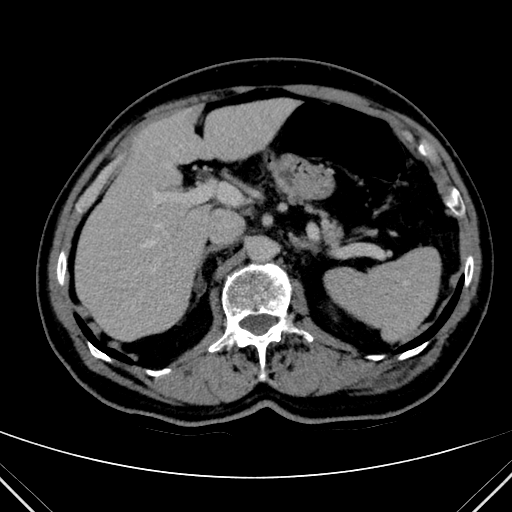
Picture 1: Axial slice of a contrast-enhanced CT, soft-tissue window (W 300, L 70), mean of 3 thin slices.
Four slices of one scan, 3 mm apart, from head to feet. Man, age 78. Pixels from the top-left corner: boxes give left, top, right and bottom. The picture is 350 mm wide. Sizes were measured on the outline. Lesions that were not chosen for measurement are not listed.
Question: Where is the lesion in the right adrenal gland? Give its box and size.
Answer: <box>194 278 205 295</box>, 12 × 8 mm, about 5 HU.
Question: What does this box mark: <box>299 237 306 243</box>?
Answer: Outer part of the lesion in the left adrenal gland, 6 × 5 mm.
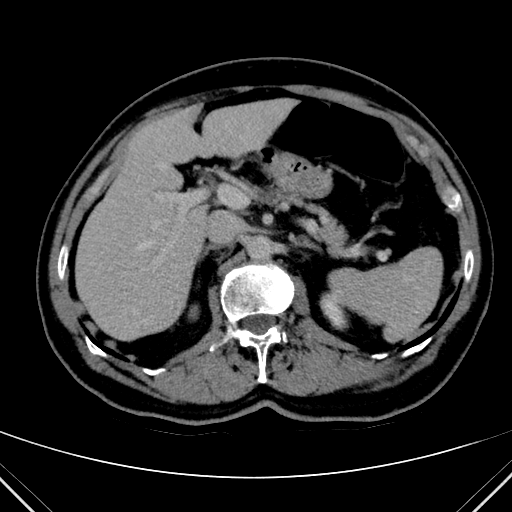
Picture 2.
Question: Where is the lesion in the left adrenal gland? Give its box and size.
Answer: <box>295 235 308 245</box>, 10 mm in long axis, mean 25 HU.
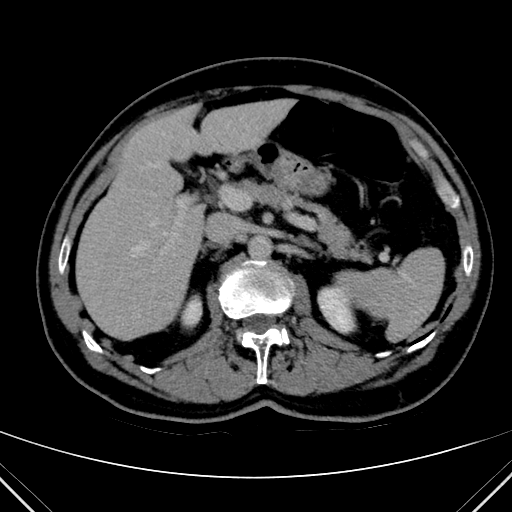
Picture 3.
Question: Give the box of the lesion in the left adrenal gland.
Answer: <box>295 234 309 246</box>, 11 × 8 mm, mean 35 HU.
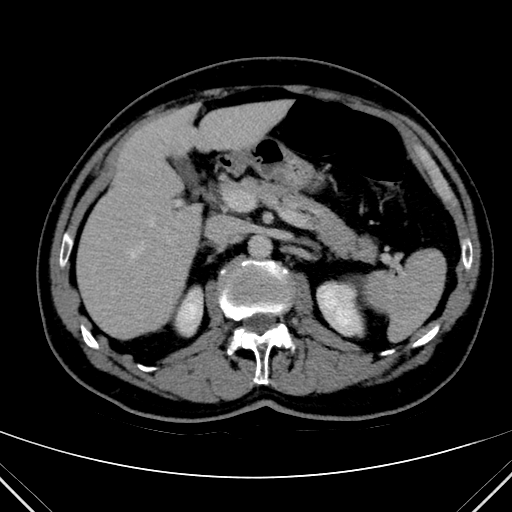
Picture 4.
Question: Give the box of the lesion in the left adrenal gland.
Answer: <box>300 237 309 243</box>, 7 mm in long axis.